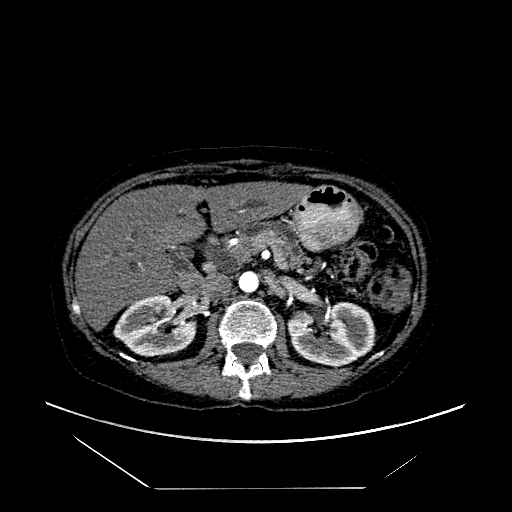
Picture 1: Axial slice of a contrast-enhanced CT (arterial phase), soft-tissue window.
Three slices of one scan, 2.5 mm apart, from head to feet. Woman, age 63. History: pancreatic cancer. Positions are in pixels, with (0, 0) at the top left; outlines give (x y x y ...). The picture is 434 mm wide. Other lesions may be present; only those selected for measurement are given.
The picture shows the edge of the mass in the pancreas, 19 × 15 mm; outline (237 245 248 250 250 254 249 259 243 263 238 264 229 255 231 246).
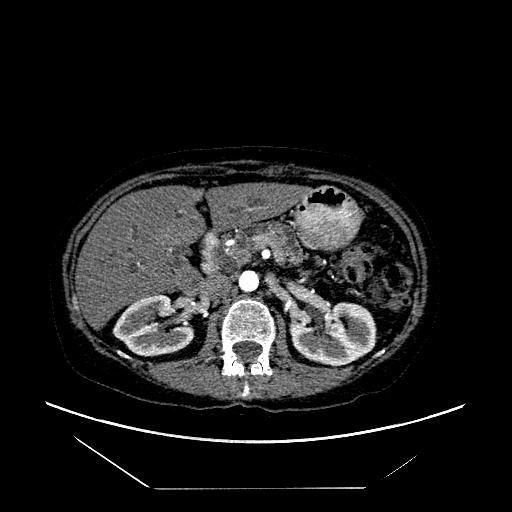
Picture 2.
The outer part of the mass in the pancreas is seen (23 × 18 mm); outline (236 241 241 243 243 248 248 251 250 255 249 261 239 267 236 266 228 257 226 251 226 248).
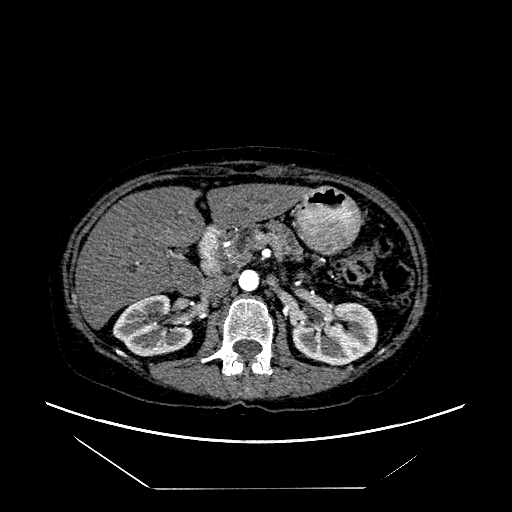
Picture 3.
Mass in the pancreas: 27 × 22 mm; outline (235 237 236 237 235 250 241 252 245 248 248 248 251 253 251 258 248 263 241 267 228 261 224 254 227 246).